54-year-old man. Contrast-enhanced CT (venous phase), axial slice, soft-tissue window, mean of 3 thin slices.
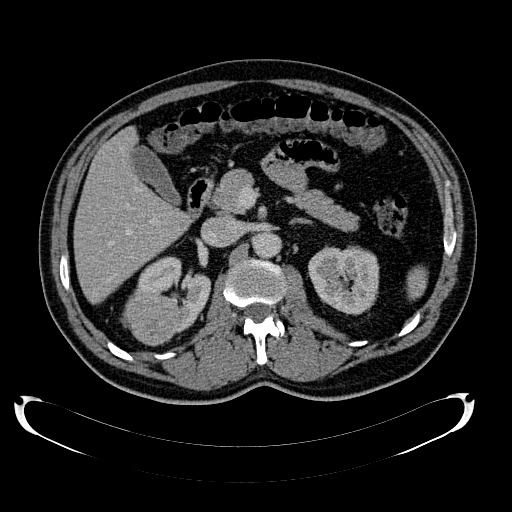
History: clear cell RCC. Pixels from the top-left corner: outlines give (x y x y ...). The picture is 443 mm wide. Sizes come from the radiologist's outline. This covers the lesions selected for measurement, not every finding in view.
FINDINGS: The picture shows a tumor in the right kidney, 5.0 cm in long axis; outline (148 293 175 300 178 317 171 338 158 344 150 344 135 338 123 321 125 305 133 295).